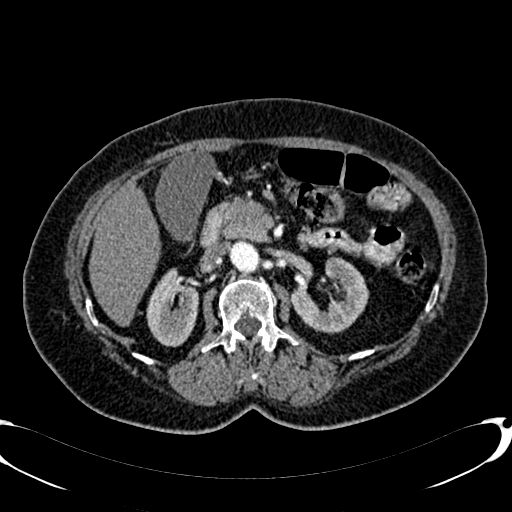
Contrast-enhanced CT, axial slice, soft-tissue window (W 350, L 50).
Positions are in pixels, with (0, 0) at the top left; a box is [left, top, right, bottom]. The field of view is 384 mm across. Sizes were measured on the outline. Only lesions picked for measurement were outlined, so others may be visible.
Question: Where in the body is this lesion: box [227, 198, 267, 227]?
Answer: Pancreatic head mass, 31 × 21 mm, about 55 HU.
Tissue diagnosis of the pancreatic head mass: pancreatic ductal adenocarcinoma.